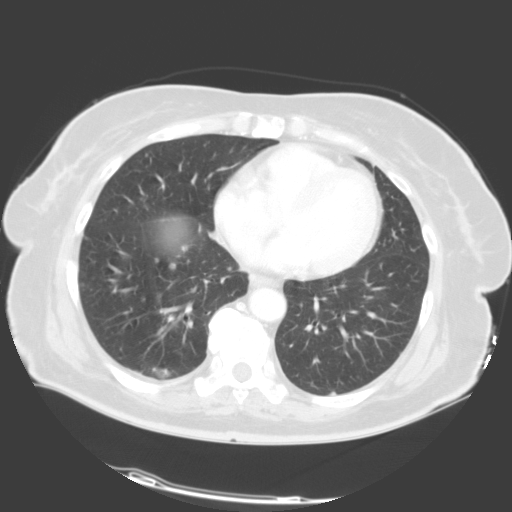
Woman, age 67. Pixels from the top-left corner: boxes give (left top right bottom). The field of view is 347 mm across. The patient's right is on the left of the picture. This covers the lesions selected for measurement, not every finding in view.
FINDINGS: The picture shows a right pulmonary lesion, 0.9 cm in long axis; box (157 368 168 377).
Axial slice of a CT through the chest, lung window (W 1500, L −600), mean of 3 thin slices.